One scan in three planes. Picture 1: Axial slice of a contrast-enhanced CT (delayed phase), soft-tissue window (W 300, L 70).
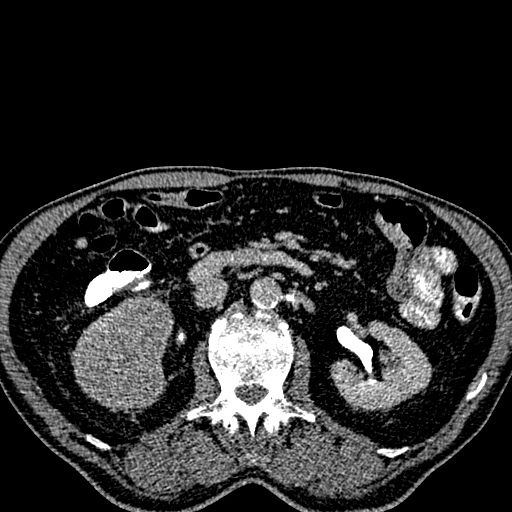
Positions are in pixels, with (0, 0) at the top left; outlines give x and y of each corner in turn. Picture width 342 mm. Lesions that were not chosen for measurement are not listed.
FINDINGS: The outlined region in the right kidney is seen (8.2 × 6.7 cm, about 75 HU); <outline>127 299 161 299 170 307 173 316 163 354 163 394 153 406 140 410 116 410 98 404 76 380 74 351 78 339 95 319</outline>.
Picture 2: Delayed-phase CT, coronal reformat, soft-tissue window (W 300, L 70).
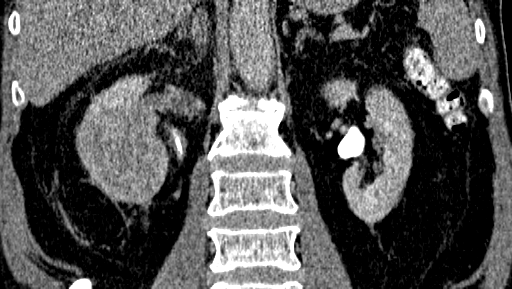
FINDINGS: The outlined region in the right kidney is seen (8.3 × 7.1 cm, averaging 85 HU); <outline>121 86 129 86 144 95 172 93 187 103 181 103 176 109 181 116 167 110 153 113 158 116 152 122 155 125 155 137 166 145 168 154 167 174 163 186 147 204 128 204 101 191 88 175 78 154 76 135 82 117 96 101 107 96 105 92</outline>.
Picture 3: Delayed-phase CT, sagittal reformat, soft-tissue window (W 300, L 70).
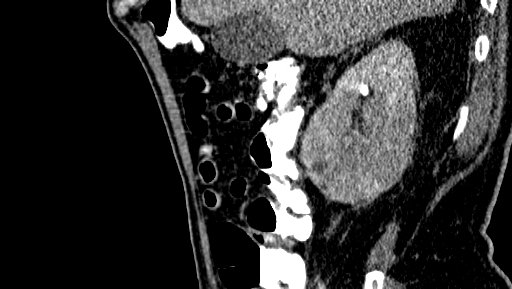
FINDINGS: The picture shows the outlined region in the right kidney, 8.9 cm in long axis, mean 75 HU; <outline>343 84 356 85 354 92 359 94 355 95 359 101 369 101 389 93 406 93 409 96 400 97 414 101 418 124 410 140 407 168 394 184 379 196 358 204 345 204 324 196 307 175 300 155 303 135 312 115</outline>.
Over the whole scan the outlined region in the right kidney measures 9.6 × 7.4 × 8.0 cm (long axis, short axis, height), about 220 mL.
IMPRESSION: The tumor in the right kidney proved to be clear cell RCC.